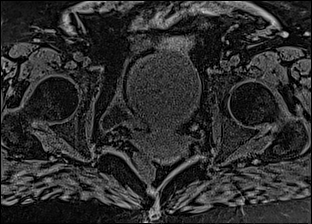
Picture 1: Axial slice of a post-contrast fat-suppressed T1-weighted MRI.
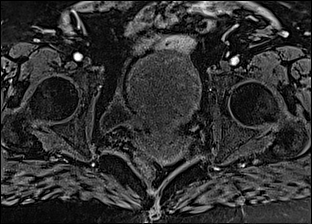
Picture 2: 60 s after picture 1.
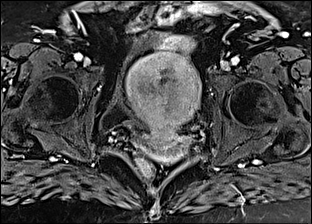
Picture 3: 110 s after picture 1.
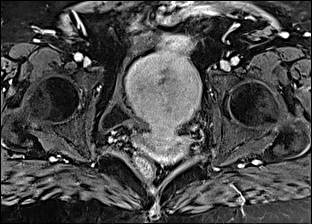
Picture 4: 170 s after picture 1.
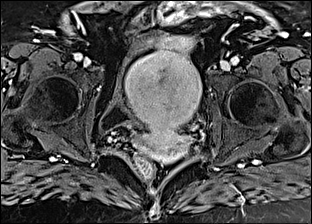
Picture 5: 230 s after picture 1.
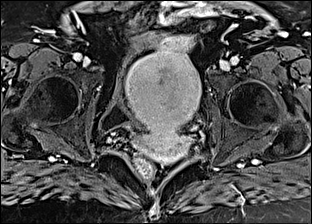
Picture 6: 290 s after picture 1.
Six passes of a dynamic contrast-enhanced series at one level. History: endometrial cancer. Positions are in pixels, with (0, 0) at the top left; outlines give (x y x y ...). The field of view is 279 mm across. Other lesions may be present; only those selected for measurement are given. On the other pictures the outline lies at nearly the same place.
FINDINGS: The picture shows the uterus with the tumor inside it, 10.2 × 6.9 cm; outline (156 52 185 54 196 69 201 85 201 97 196 110 176 132 193 138 193 143 184 158 168 164 153 160 132 146 132 138 147 134 149 130 130 106 125 89 125 78 131 65 142 57).